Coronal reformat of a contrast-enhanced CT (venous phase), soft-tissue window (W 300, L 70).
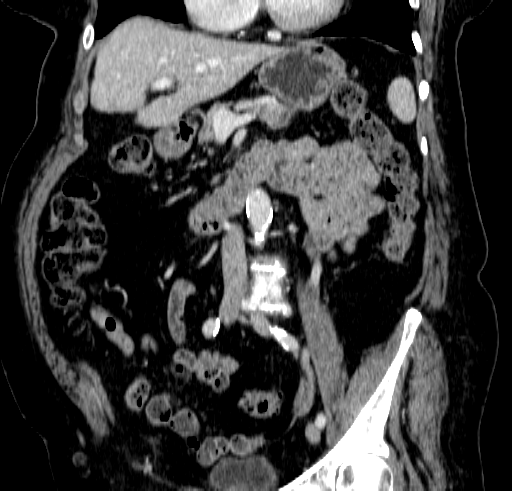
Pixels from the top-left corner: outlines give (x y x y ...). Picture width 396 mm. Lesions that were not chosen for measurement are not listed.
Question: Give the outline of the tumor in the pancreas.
Answer: Outline (270 103 286 103 295 112 287 123 280 128 272 128 265 119 261 117 266 106), 27 mm in long axis, mean 85 HU.